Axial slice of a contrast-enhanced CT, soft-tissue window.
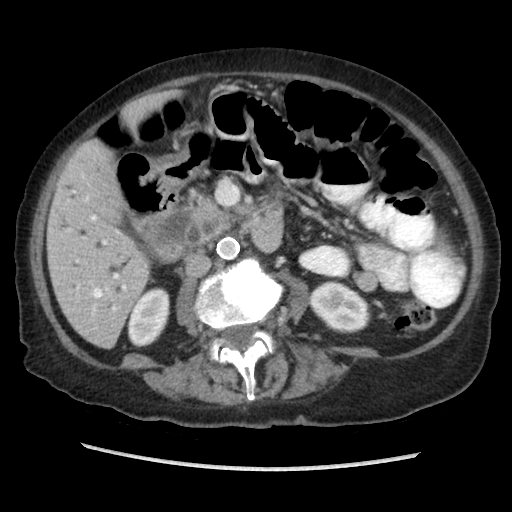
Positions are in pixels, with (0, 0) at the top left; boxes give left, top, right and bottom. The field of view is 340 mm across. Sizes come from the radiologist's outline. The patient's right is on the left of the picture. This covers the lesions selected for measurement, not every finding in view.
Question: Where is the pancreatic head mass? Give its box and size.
Answer: <box>204 220 215 234</box>, 10 × 8 mm.
The pancreatic head mass proved to be pancreatic ductal adenocarcinoma.